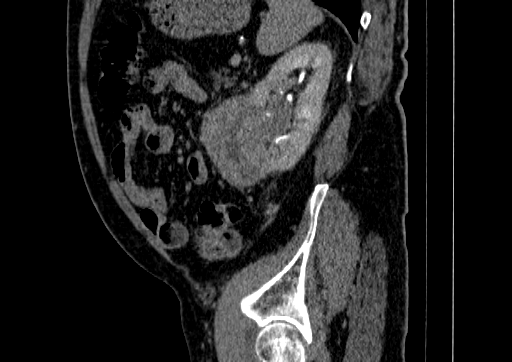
TECHNIQUE: Sagittal reformat of a contrast-enhanced CT, soft-tissue window (W 400, L 90).
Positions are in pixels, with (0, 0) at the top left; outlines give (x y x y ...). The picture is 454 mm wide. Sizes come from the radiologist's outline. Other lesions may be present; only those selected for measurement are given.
FINDINGS: A left renal mass is seen (92 × 77 mm, averaging 50 HU); outline (235 95 255 95 259 98 282 96 290 105 291 112 294 116 289 118 292 124 282 130 273 140 279 142 279 151 267 166 277 170 266 174 262 180 251 184 250 187 233 187 217 171 218 167 212 165 205 146 202 144 200 135 204 115 215 109 219 103).
IMPRESSION: The left renal mass proved to be clear cell renal cell carcinoma.